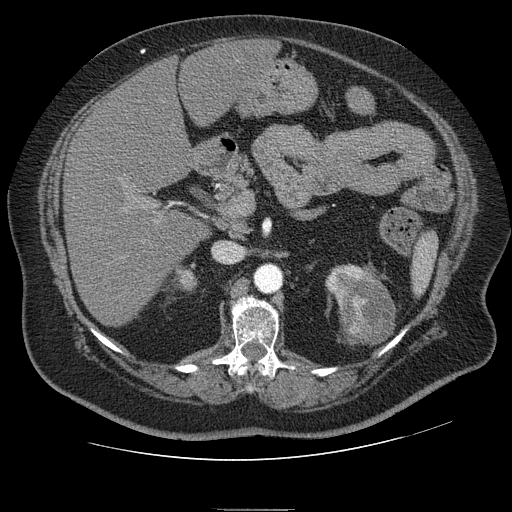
Axial slice of a contrast-enhanced CT, soft-tissue window (W 400, L 40).
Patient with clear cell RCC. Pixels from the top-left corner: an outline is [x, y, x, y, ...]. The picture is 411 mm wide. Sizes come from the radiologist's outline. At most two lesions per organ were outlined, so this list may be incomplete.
The picture shows the edge of the mass in the right kidney, 2.2 × 1.4 cm; outline [179, 266, 186, 267, 195, 276, 196, 285, 193, 289, 183, 289, 175, 279, 175, 270]. The picture shows a left renal mass, 5.7 × 4.4 cm, averaging 40 HU; outline [358, 276, 377, 278, 391, 300, 393, 327, 388, 337, 380, 343, 356, 343, 341, 328, 344, 291].